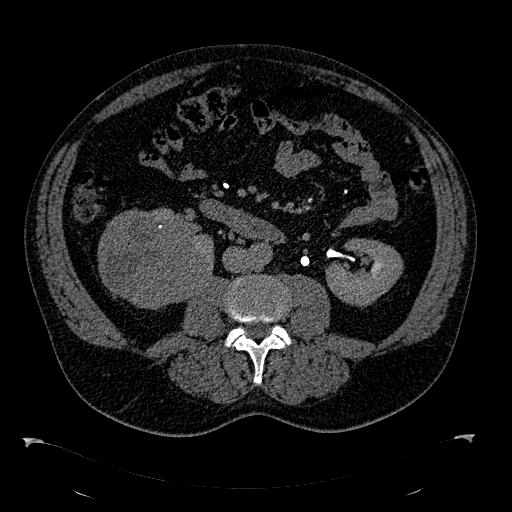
Axial slice of a contrast-enhanced CT (delayed phase), soft-tissue window (W 450, L 110).
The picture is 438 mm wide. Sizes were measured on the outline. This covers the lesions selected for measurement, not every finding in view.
Measured lesion: A tumor in the right kidney is seen (101 × 83 mm, mean 50 HU).
The tumor in the right kidney proved to be renal cell carcinoma of the clear cell type.